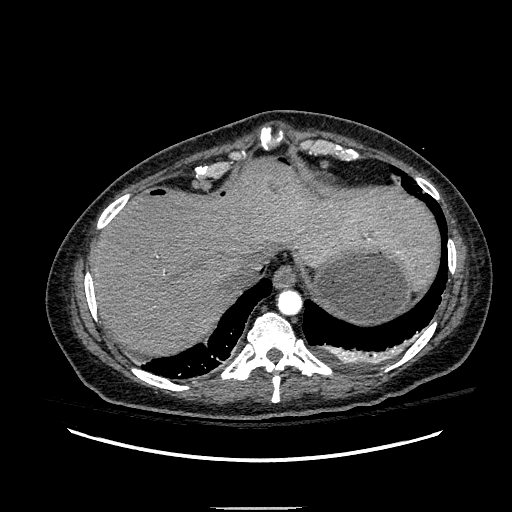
Contrast-enhanced CT, axial slice, soft-tissue window (W 350, L 50).
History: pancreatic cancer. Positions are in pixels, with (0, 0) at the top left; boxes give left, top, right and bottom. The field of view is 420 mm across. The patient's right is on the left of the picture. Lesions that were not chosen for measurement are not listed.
Measured lesion: The picture shows a hepatic lesion, 14 × 12 mm, averaging 60 HU; <box>265 177 279 191</box>.